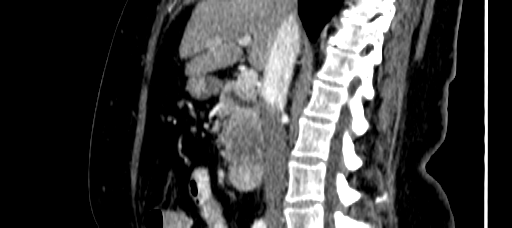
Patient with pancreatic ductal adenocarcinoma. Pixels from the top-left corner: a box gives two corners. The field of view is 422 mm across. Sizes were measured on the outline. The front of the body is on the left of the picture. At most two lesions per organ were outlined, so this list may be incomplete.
A pancreatic head mass is seen (42 mm in long axis); box x1=225 y1=122 x2=262 y2=169.
Contrast-enhanced CT (arterial phase), sagittal reformat, soft-tissue window.